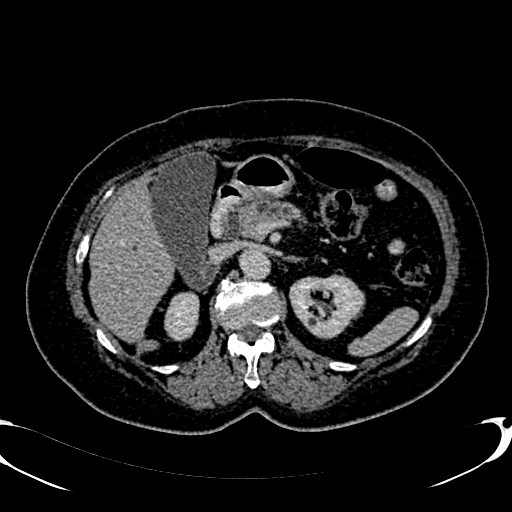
Picture 1: Contrast-enhanced CT, axial slice, soft-tissue window (W 300, L 70).
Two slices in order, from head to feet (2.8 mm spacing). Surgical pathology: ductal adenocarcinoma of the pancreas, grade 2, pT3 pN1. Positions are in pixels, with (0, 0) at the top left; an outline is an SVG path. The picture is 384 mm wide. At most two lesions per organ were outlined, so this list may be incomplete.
- Pancreatic head mass: 2.3 × 2.1 cm, about 65 HU; outline M248 196L254 198L256 205L264 209L265 215L264 219L257 222L243 224L237 218L236 209L242 199Z
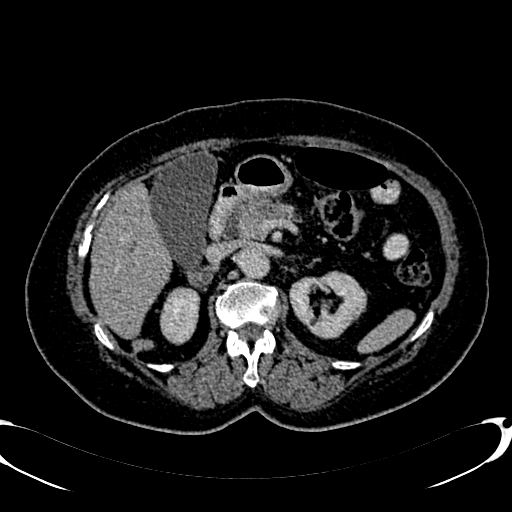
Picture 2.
- Pancreatic head mass: 3.3 × 2.1 cm, averaging 60 HU; outline M243 196H266L274 202L276 211L274 216L267 221L246 222L234 215L233 204L237 198Z